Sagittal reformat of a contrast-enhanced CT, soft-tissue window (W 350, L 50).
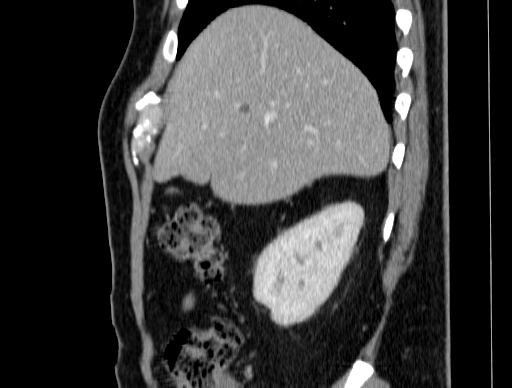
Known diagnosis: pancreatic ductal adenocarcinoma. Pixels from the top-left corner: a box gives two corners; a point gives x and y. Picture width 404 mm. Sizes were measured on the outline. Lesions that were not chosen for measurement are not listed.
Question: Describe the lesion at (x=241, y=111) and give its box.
Answer: Lesion in the liver, 1.1 cm in long axis, averaging 30 HU; box x1=238 y1=103 x2=250 y2=113.